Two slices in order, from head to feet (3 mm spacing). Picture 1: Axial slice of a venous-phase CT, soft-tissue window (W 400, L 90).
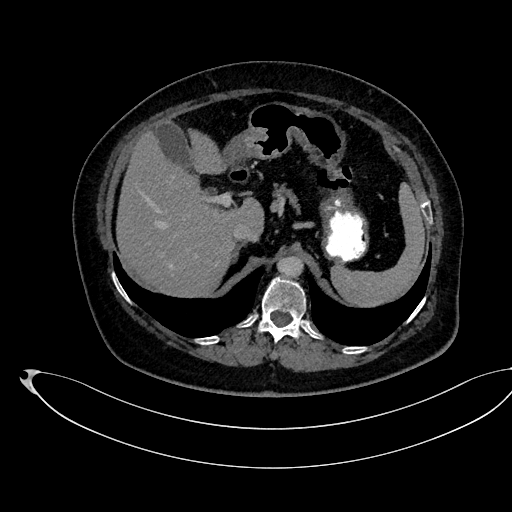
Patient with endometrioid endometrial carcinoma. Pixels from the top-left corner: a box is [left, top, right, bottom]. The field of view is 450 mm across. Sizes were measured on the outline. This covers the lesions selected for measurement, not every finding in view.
Measured lesion:
- Edge of the right adrenal lesion: 14 mm in long axis; box [232, 248, 239, 263]
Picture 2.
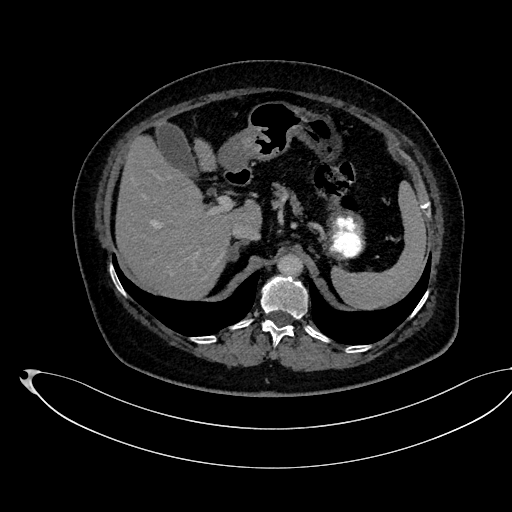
- Right adrenal lesion: 14 mm in long axis; box [227, 247, 239, 261]